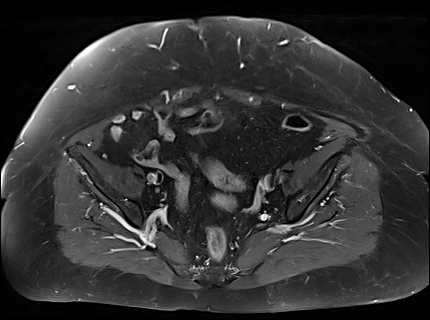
Picture 1: Post-contrast fat-suppressed T1-weighted MRI, axial slice.
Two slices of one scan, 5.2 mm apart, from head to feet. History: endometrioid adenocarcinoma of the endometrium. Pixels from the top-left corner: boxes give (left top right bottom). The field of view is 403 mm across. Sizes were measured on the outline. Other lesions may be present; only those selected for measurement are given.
[{"finding": "edge of the uterus", "details": "2.6 × 1.6 cm", "box": "(211 192 237 210)"}]
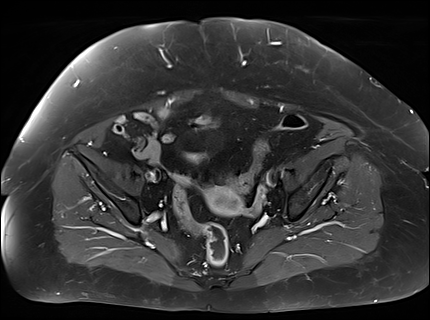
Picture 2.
[{"finding": "tumor-bearing uterus", "details": "3.9 × 2.7 cm", "box": "(205 186 242 216)"}]